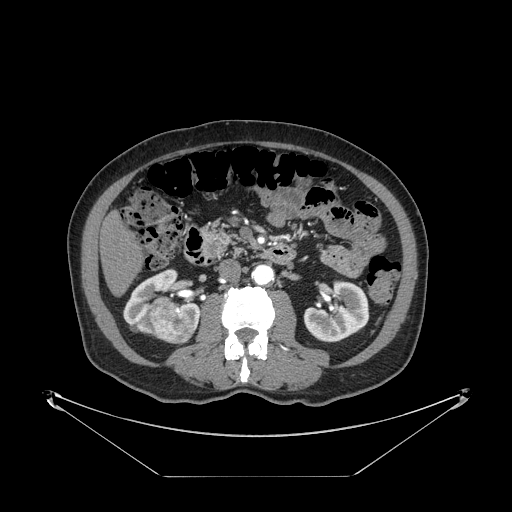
Picture 1: Contrast-enhanced CT, axial slice, soft-tissue window, mean of 5 thin slices.
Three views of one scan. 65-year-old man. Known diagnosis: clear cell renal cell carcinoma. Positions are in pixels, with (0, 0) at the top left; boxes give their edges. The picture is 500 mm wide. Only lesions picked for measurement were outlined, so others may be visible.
Mass in the right kidney: 5.2 × 3.5 cm; box (left=149, top=297, right=195, bottom=342).
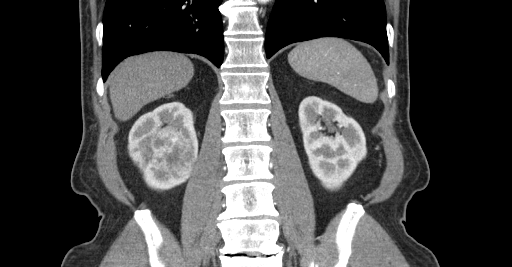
Picture 2: Contrast-enhanced CT, coronal reformat, soft-tissue window.
The picture shows a mass in the right kidney, 5.1 × 4.2 cm; box (left=149, top=127, right=195, bottom=174).
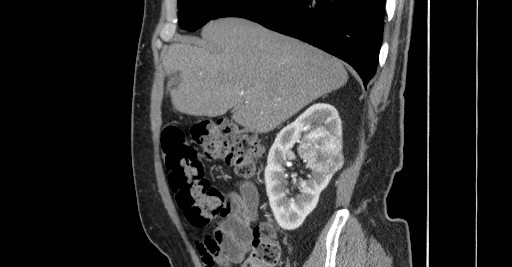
Picture 3: Sagittal reformat of a contrast-enhanced CT, soft-tissue window.
The picture shows a mass in the right kidney, 4.8 cm in long axis; box (left=299, top=127, right=342, bottom=173).
In three dimensions the mass in the right kidney is 5.2 × 3.5 cm across and 4.7 cm from top to bottom, with a volume near 39 mL. Pathologic stage pT1b, which fits its size.